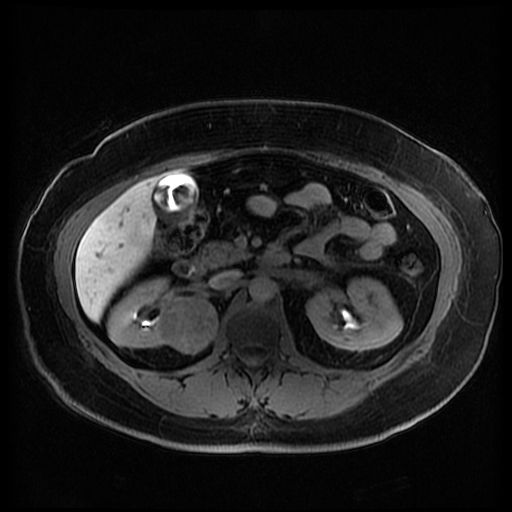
Axial slice of a post-contrast fat-suppressed T1-weighted MRI.
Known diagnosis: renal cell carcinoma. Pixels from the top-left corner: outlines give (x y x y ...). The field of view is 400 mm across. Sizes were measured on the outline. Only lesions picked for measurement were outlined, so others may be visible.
[{"finding": "mass in the right kidney", "details": "47 × 45 mm", "outline": "(186 295 206 300 215 309 218 319 217 327 206 346 191 352 173 347 163 336 159 323 161 308 171 300)"}]